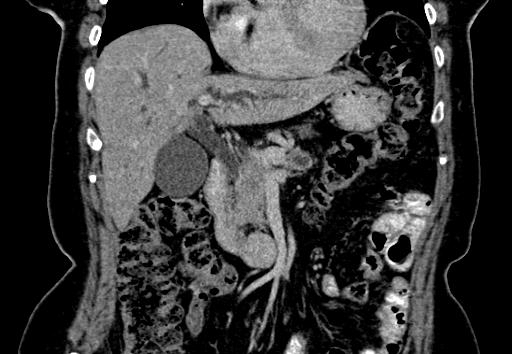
Coronal reformat of a contrast-enhanced CT, soft-tissue window.
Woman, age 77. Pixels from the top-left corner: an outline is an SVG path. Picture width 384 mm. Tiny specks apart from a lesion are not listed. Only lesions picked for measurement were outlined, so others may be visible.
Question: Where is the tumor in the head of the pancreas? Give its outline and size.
Answer: Outline M239 168H262L261 171L263 173L269 174L266 177L267 181L265 183L255 184L256 187L255 190L257 192L255 194L250 195L242 194L244 189L241 187L243 186V184L232 181L242 177L238 172Z, 29 mm in long axis.
The tumor in the head of the pancreas proved to be ductal adenocarcinoma of the pancreas.